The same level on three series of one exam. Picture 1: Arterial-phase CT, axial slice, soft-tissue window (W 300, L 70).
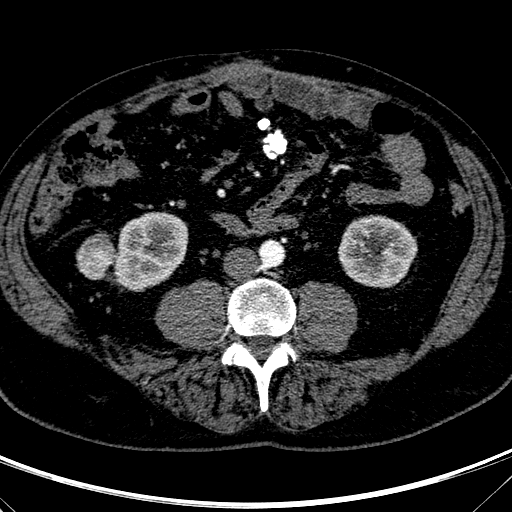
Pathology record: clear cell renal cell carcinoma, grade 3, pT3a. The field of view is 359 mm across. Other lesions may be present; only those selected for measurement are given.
Selected for measurement:
- Right renal mass: 3.3 cm in long axis, about 100 HU
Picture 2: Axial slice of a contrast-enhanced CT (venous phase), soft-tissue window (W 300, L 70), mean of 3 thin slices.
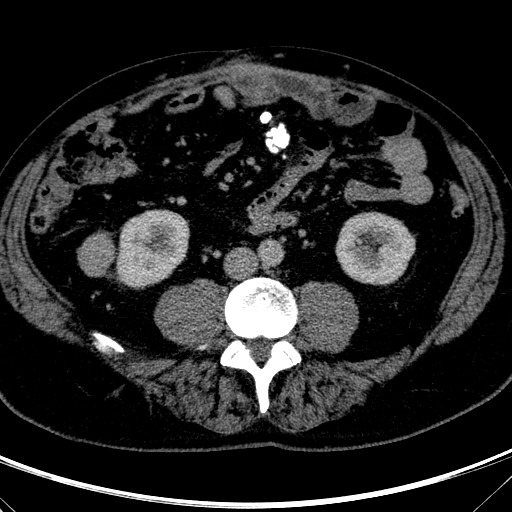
- Right renal mass: 3.4 cm in long axis, mean 70 HU
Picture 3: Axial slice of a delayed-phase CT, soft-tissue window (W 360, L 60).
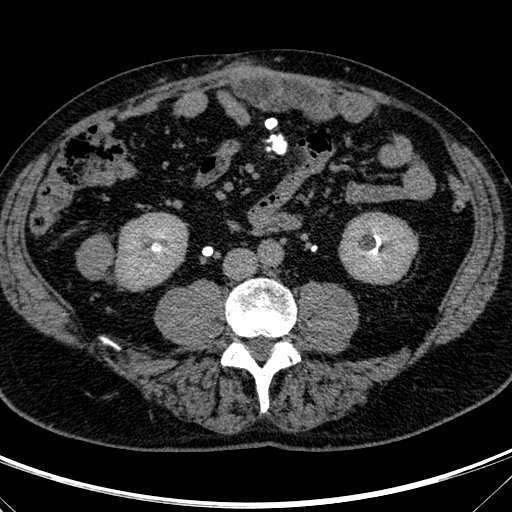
- Right renal mass: 3.4 cm in long axis, averaging 50 HU
The right renal mass measures 100 HU on picture 1 (arterial phase), 70 HU on picture 2 (venous phase) and 50 HU on picture 3 (delayed phase).